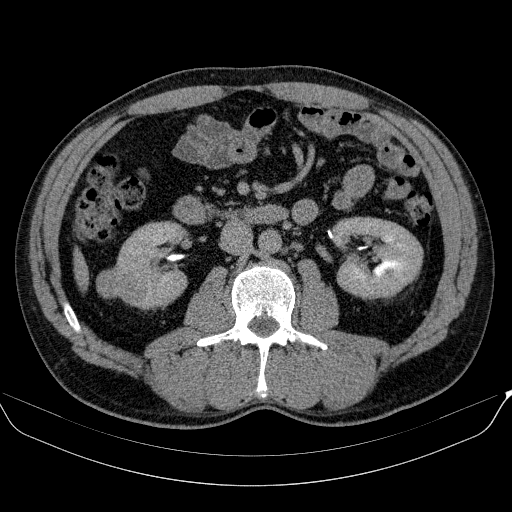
Picture 1: Contrast-enhanced CT, axial slice, soft-tissue window (W 350, L 50).
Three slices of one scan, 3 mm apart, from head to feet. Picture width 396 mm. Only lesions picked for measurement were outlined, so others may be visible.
The picture shows a right renal mass, 2.3 × 2.2 cm, mean 50 HU.
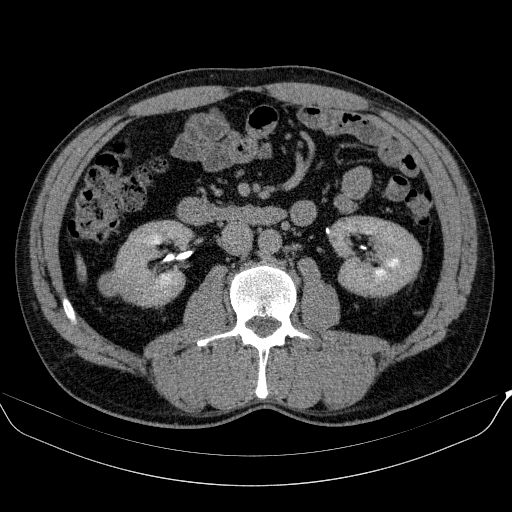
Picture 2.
Edge of the right renal mass: 1.9 × 1.6 cm.
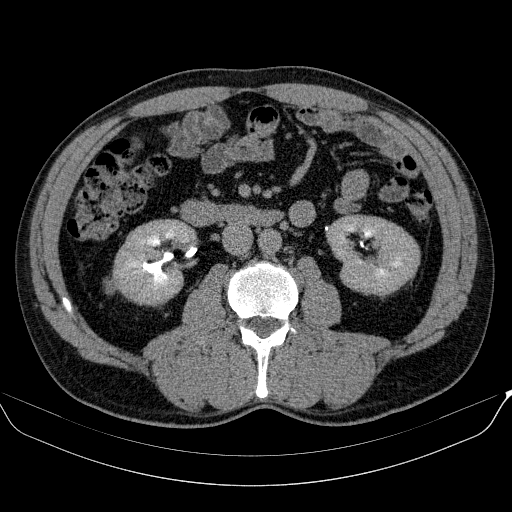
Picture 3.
The outer part of the right renal mass is seen (1.6 cm in long axis).
Pathology of the right renal mass: clear cell RCC.